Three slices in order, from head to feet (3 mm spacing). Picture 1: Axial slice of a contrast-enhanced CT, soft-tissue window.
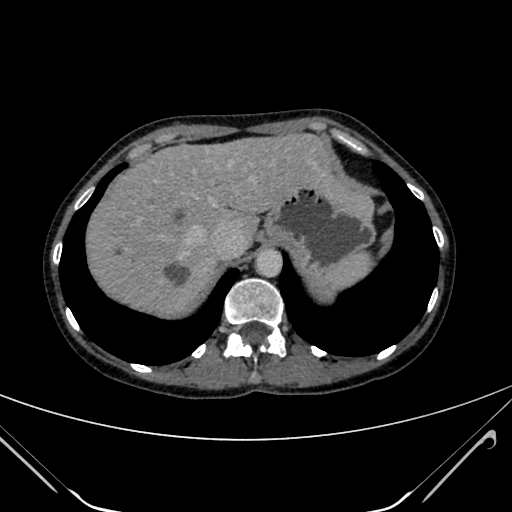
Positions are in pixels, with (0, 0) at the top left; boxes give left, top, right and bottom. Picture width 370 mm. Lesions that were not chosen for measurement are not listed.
FINDINGS:
1. A hepatic lesion is seen (23 × 19 mm); <box>163 260 191 286</box>.
2. The edge of the mass in the liver is seen (13 × 12 mm); <box>170 227 186 242</box>.
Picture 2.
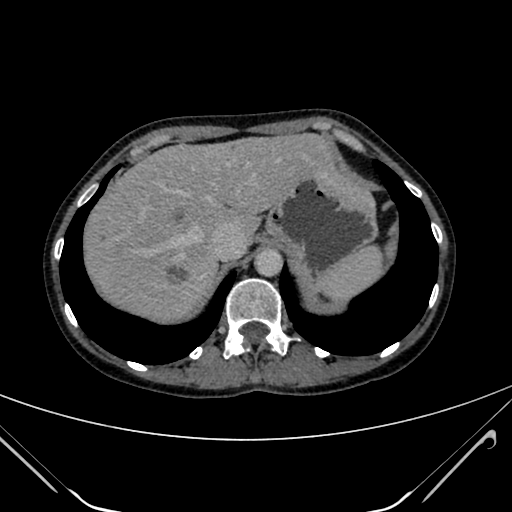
FINDINGS: The picture shows a hepatic lesion, 19 mm in long axis; <box>165 263 188 284</box>.
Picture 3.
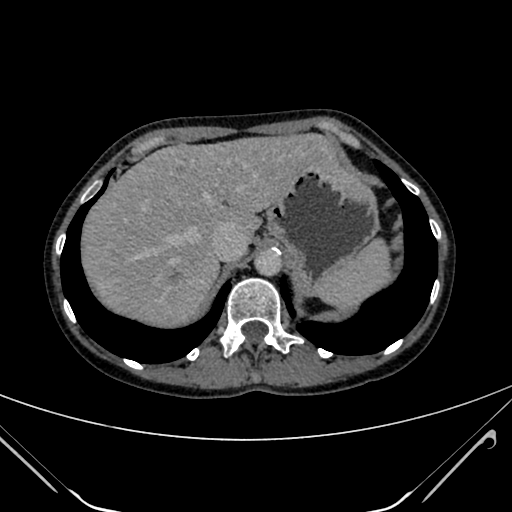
FINDINGS: A hepatic lesion is seen (14 mm in long axis); <box>169 266 186 283</box>.